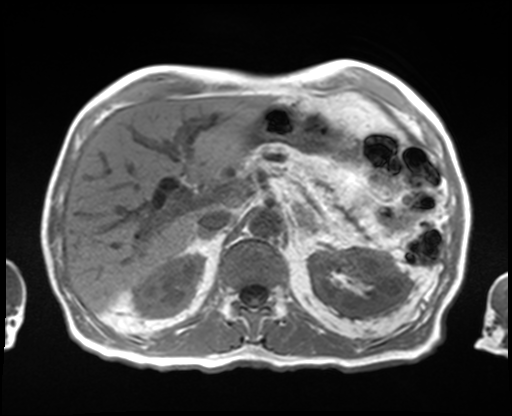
Picture 1: T1-weighted MRI, axial slice.
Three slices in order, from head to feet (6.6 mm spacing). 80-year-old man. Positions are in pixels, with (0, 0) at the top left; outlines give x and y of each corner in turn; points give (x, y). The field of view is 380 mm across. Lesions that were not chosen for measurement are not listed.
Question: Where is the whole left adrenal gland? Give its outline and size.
Answer: <outline>299 203 313 211 316 224 315 231 297 225 293 204</outline>, 25 × 15 mm.
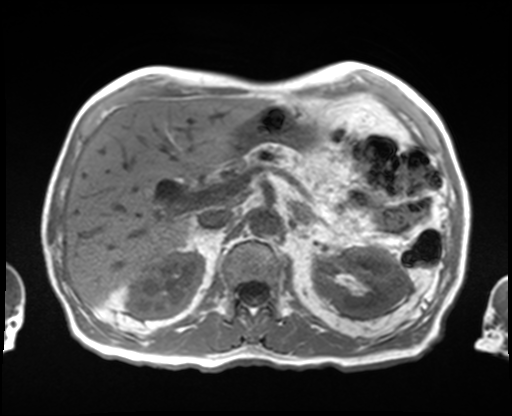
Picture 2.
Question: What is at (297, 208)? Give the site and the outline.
Answer: Whole left adrenal gland, 26 mm in long axis; <outline>287 199 293 199 307 204 312 214 311 225 302 226 297 223 291 211 285 207</outline>.
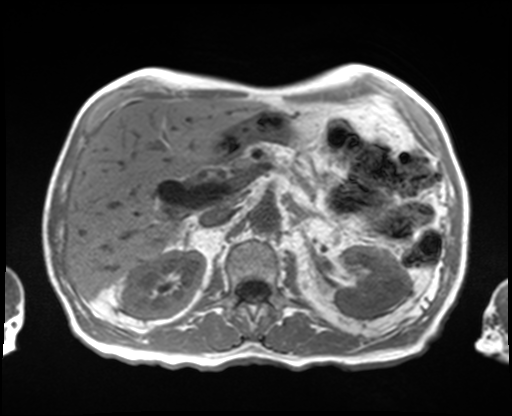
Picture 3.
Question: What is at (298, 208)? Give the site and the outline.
Answer: Whole left adrenal gland, 27 mm in long axis; <outline>288 190 293 194 299 204 302 205 309 214 305 220 296 225 292 225 289 222 289 219 291 213 282 205 281 201 281 196 282 194</outline>.